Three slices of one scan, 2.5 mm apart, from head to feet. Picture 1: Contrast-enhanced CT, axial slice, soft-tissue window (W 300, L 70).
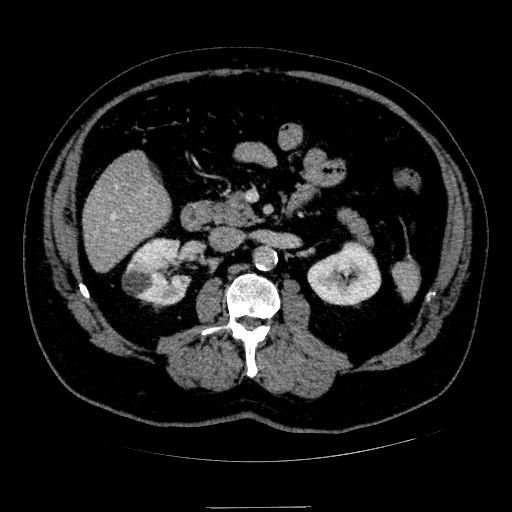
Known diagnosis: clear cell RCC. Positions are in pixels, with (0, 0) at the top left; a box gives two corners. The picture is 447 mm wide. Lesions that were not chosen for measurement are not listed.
The picture shows a mass in the right kidney, 28 mm in long axis; box x1=122 y1=270 x2=151 y2=295. The edge of the region outlined for the mass in the right kidney is seen; box x1=154 y1=273 x2=164 y2=283.
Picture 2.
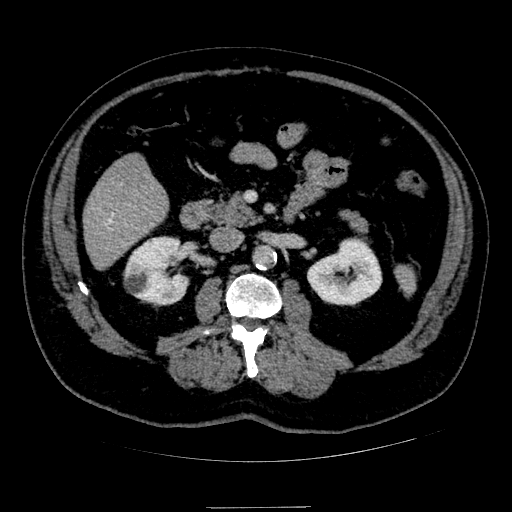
A mass in the right kidney is seen (24 × 19 mm); box x1=124 y1=271 x2=148 y2=294.
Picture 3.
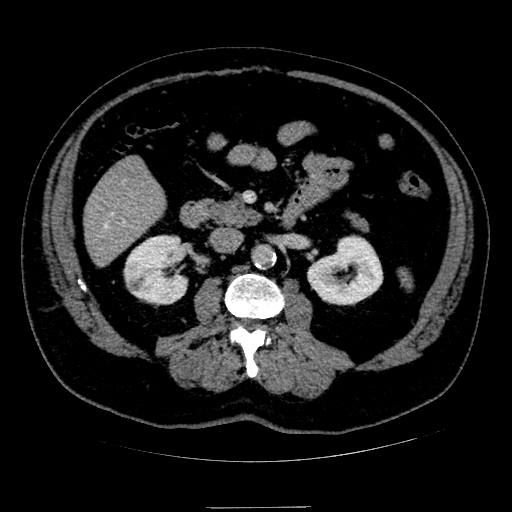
The picture shows the outer part of the mass in the right kidney, 20 × 14 mm; box x1=128 y1=274 x2=146 y2=292.